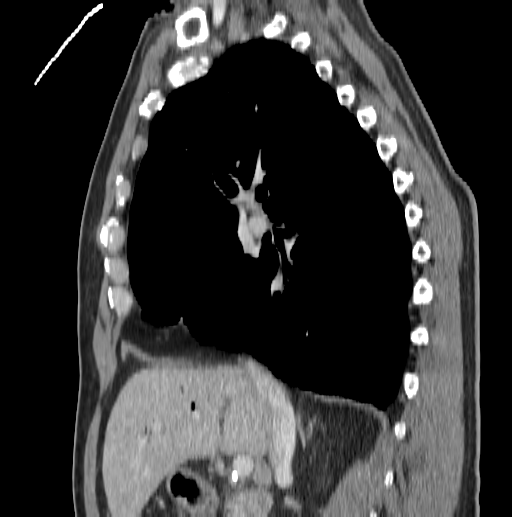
Sagittal reformat of a CT, soft-tissue window (W 400, L 40).
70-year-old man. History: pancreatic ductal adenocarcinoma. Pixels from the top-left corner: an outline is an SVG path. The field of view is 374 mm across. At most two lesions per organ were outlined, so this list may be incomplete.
- Peripancreatic lymph node: 1.4 cm in short axis; outline M257 455L266 464L272 477L268 486L263 491H255L253 486L252 465L254 457Z